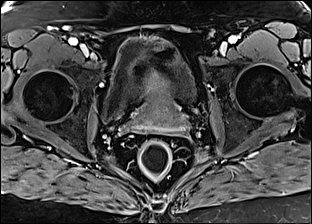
Picture 1: Post-contrast fat-suppressed T1-weighted MRI, axial slice.
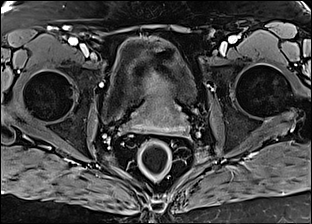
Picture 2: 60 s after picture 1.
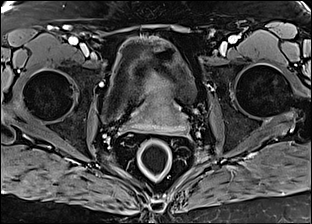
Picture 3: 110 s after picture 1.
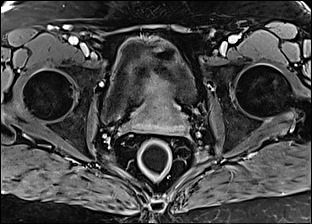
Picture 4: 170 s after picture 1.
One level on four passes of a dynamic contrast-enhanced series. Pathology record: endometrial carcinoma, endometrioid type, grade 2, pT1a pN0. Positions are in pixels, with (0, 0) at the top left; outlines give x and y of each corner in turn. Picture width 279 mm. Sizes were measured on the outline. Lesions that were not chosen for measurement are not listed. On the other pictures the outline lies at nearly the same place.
[{"finding": "uterus (wall and tumor together)", "details": "53 mm in long axis", "outline": "<outline>149 72 154 72 173 83 175 91 172 107 179 116 179 123 138 121 138 115 145 104 143 79</outline>"}]